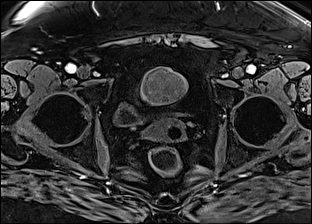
Picture 1: Fat-suppressed T1-weighted MRI, axial slice.
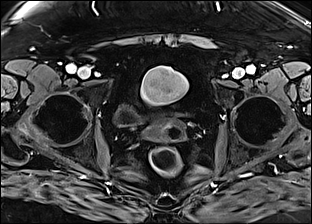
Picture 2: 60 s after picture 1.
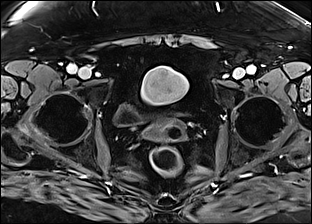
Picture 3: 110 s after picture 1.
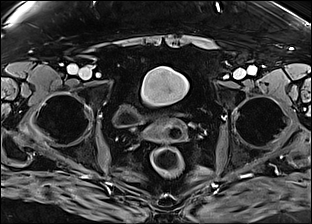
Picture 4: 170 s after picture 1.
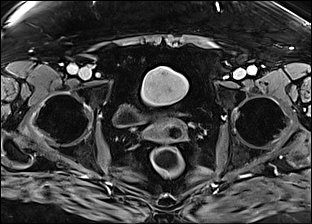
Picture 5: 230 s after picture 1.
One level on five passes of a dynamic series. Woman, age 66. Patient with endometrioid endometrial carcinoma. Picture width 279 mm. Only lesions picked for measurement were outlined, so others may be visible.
Uterus: 45 × 35 mm.
Compared with picture 1, the uterus has a signal of 1.8× on picture 2, 1.9× on picture 3, 1.9× on picture 4 and 1.9× on picture 5.